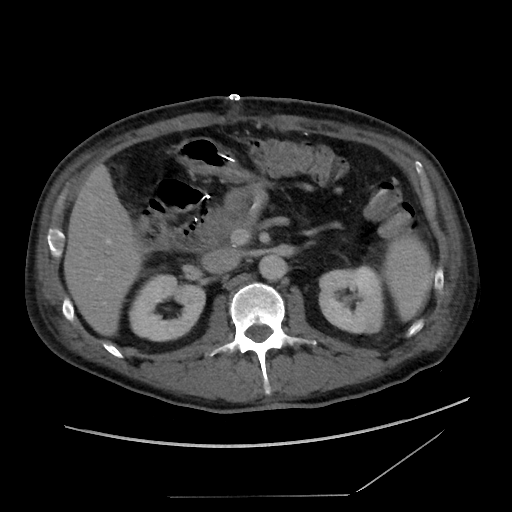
Picture 1: Axial slice of a contrast-enhanced CT, soft-tissue window (W 450, L 110).
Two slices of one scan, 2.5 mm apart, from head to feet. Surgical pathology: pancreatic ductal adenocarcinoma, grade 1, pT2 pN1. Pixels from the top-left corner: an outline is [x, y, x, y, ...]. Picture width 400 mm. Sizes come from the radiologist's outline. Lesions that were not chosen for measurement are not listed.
Selected for measurement:
- Mass in the pancreas: 34 mm in long axis, averaging 70 HU; outline [238, 187, 254, 187, 265, 193, 265, 202, 262, 210, 255, 221, 250, 224, 245, 224, 237, 215, 228, 211, 223, 202, 226, 195]
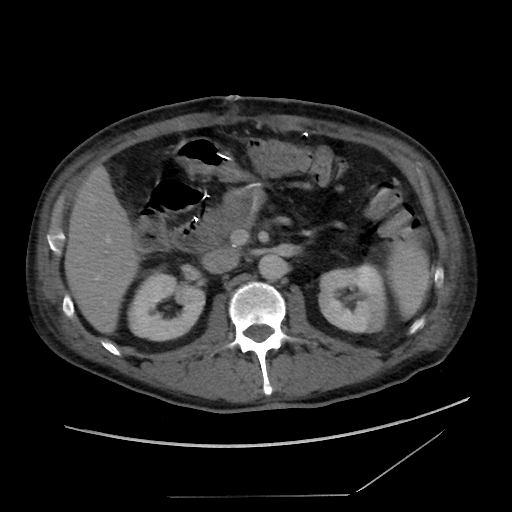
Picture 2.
- Mass in the pancreas: 37 × 31 mm, mean 65 HU; outline [246, 187, 263, 188, 265, 197, 257, 218, 248, 227, 235, 226, 222, 207, 223, 196, 228, 191, 234, 189]